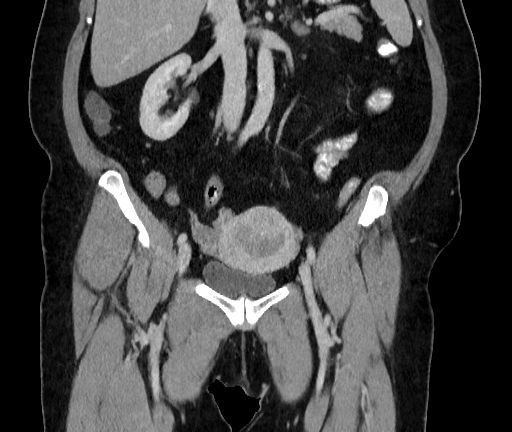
TECHNIQUE: Venous-phase CT, coronal reformat, soft-tissue window (W 350, L 50).
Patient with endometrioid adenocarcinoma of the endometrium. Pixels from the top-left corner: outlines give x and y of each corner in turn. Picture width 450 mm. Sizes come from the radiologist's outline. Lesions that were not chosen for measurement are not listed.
FINDINGS: The picture shows the uterus with the tumor inside it, 7.8 × 6.0 cm; <outline>260 205 278 210 300 239 294 258 283 267 264 274 229 267 213 255 220 240 220 229 235 215</outline>.